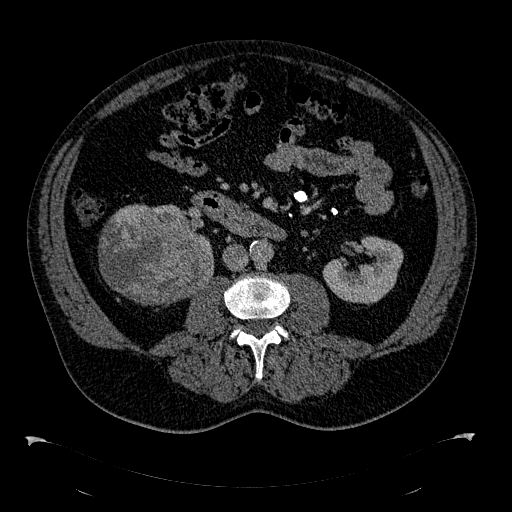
Picture 1: Contrast-enhanced CT, axial slice, soft-tissue window.
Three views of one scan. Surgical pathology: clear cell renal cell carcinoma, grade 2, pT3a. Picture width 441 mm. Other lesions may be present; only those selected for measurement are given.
Right renal mass: 10.3 cm in long axis.
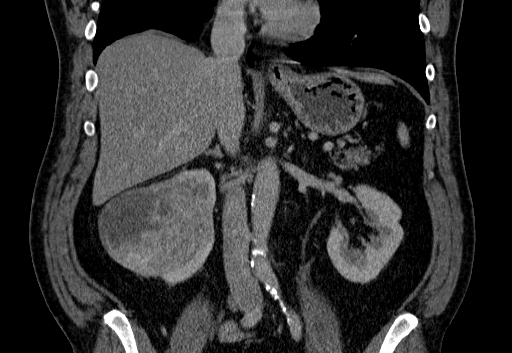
Picture 2: Coronal reformat of a contrast-enhanced CT, soft-tissue window.
Right renal mass: 10.2 cm in long axis.
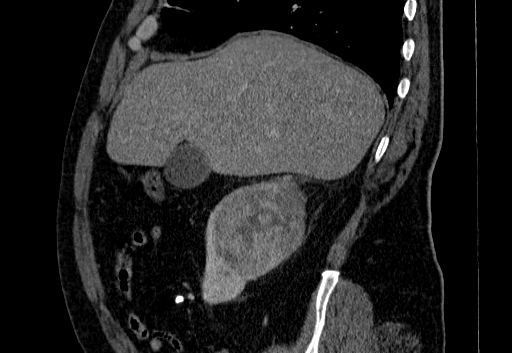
Picture 3: Sagittal reformat of a contrast-enhanced CT, soft-tissue window.
A right renal mass is seen (9.7 × 7.9 cm).
In three dimensions the right renal mass is 10.3 × 8.3 cm across and 9.8 cm from top to bottom, with a volume near 370 mL.